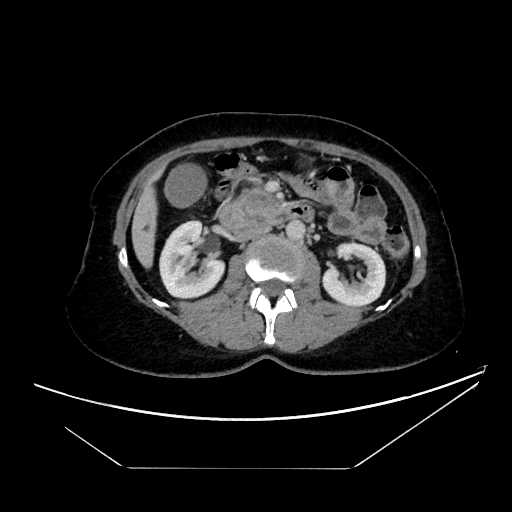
Picture 1: Axial slice of a contrast-enhanced CT (venous phase), soft-tissue window (W 360, L 60).
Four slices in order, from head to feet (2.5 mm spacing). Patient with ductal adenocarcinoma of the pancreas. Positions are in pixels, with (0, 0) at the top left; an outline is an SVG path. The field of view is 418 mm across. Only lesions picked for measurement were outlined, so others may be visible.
Outer part of the mass in the head of the pancreas: 2.2 cm in long axis; outline M259 187L265 189L267 195V201L264 205L259 207H250L243 204L242 193L245 189Z.
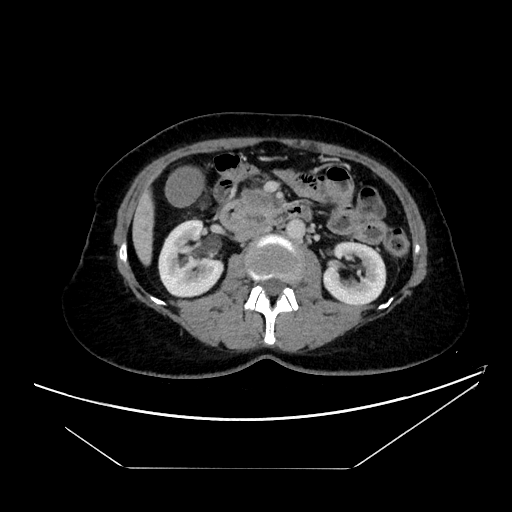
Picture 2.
Outer part of the mass in the head of the pancreas: 2.2 × 1.6 cm; outline M256 188L264 189L267 194V202L264 205L250 206L243 201L241 195L243 191Z.
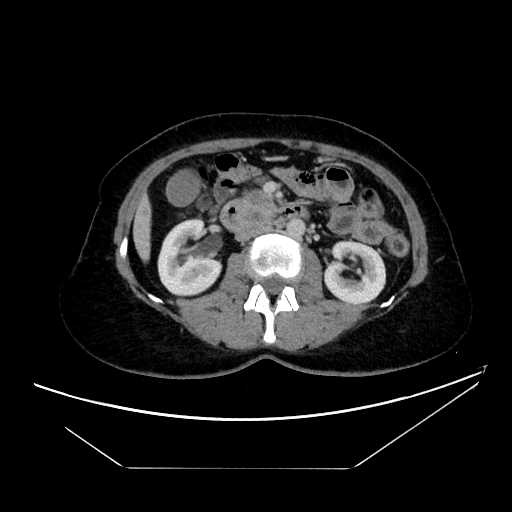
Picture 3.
The picture shows the outer part of the mass in the head of the pancreas, 1.9 cm in long axis; outline M250 189L264 191L267 198L263 204L252 205L245 201V194Z.
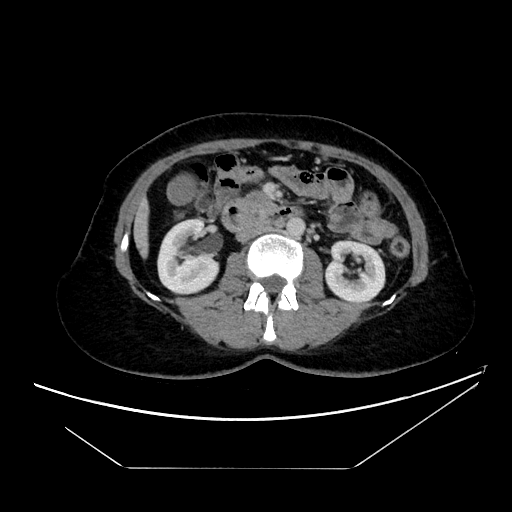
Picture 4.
The edge of the mass in the head of the pancreas is seen (1.6 × 1.1 cm); outline M252 191L263 192L265 194L266 199L263 203L254 204L248 200V194Z.